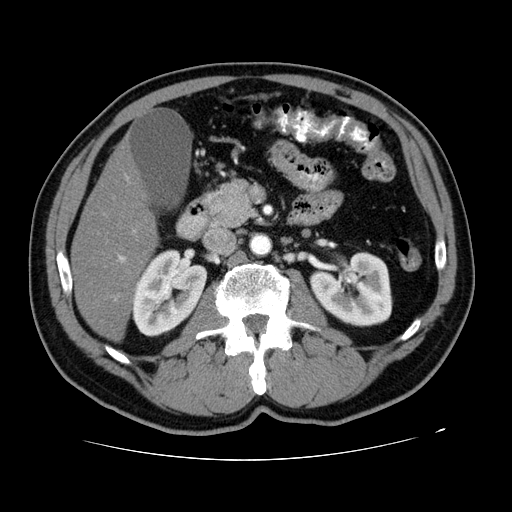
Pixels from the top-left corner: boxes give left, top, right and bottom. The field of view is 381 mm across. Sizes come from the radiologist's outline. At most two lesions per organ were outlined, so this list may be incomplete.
[{"finding": "mass in the head of the pancreas", "details": "1.4 × 1.0 cm, mean 90 HU", "box": "<box>217 189 233 202</box>"}]
The mass in the head of the pancreas proved to be ductal adenocarcinoma of the pancreas.
Axial slice of a contrast-enhanced CT, soft-tissue window (W 350, L 50).